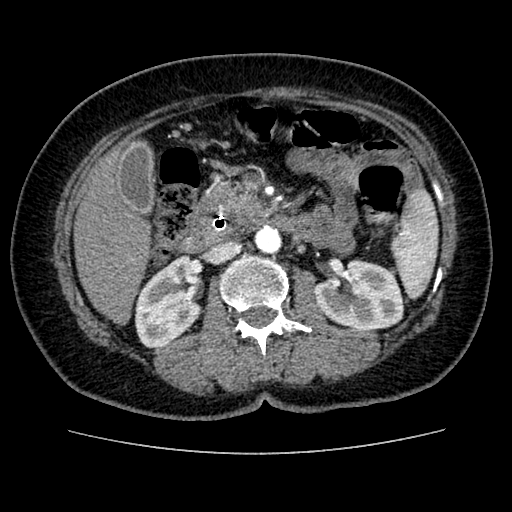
Picture 1: Axial slice of a contrast-enhanced CT (arterial phase), soft-tissue window (W 350, L 50).
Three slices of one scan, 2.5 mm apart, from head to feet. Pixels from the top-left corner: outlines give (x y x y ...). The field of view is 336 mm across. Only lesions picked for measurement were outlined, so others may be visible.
FINDINGS: The picture shows a mass in the head of the pancreas, 21 mm in long axis, averaging 30 HU; outline (232 210 246 211 251 214 253 221 252 229 249 236 236 239 230 236 228 233 225 219 229 211).
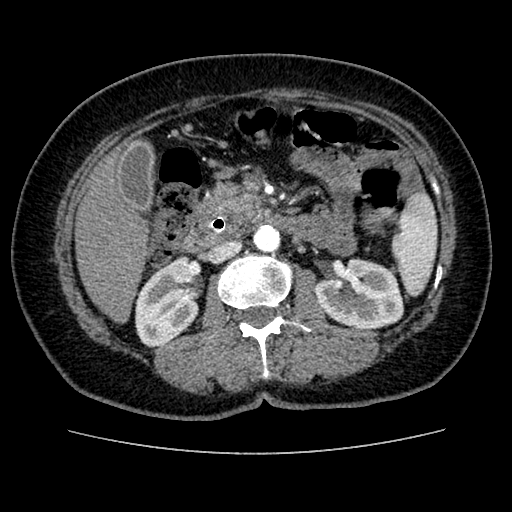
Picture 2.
FINDINGS: Mass in the head of the pancreas: 20 × 19 mm, about 40 HU; outline (232 211 238 211 250 215 252 223 248 236 236 239 229 238 225 224 225 218).
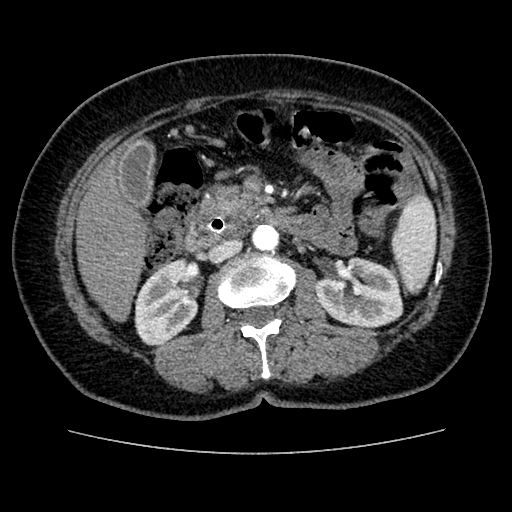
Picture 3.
FINDINGS: The picture shows a mass in the head of the pancreas, 20 × 18 mm, about 40 HU; outline (235 211 240 211 251 214 252 225 248 235 236 238 229 235 225 221 230 213).
IMPRESSION: The mass in the head of the pancreas proved to be ductal adenocarcinoma of the pancreas.